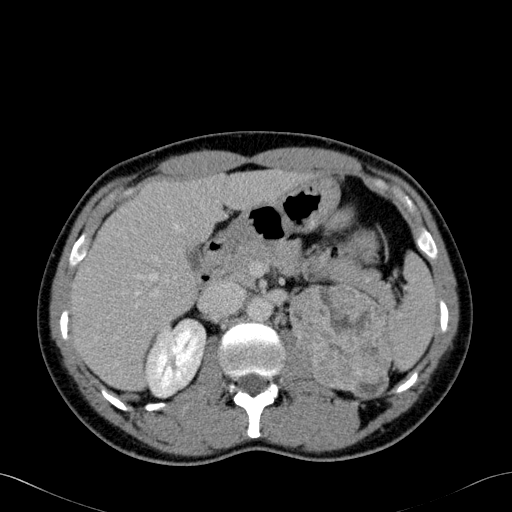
Picture 1: CT, axial slice, soft-tissue window (W 360, L 60).
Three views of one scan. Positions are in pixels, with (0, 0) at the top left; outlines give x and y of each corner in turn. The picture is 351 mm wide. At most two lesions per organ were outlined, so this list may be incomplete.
[{"finding": "mass in the left kidney", "details": "90 × 67 mm", "outline": "<outline>346 284 367 295 385 311 391 357 387 370 388 383 380 395 363 398 350 391 321 384 299 360 290 321 291 300 312 285</outline>"}]
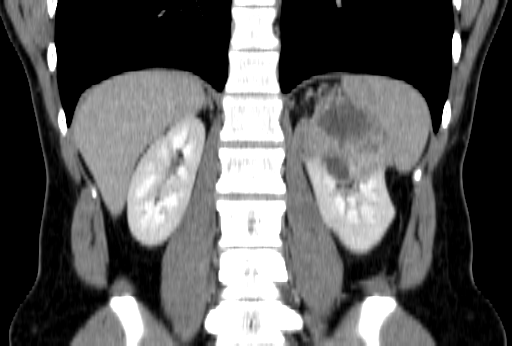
Picture 2: CT, coronal reformat, soft-tissue window.
[{"finding": "mass in the left kidney", "details": "69 mm in long axis", "outline": "<outline>328 92 346 92 362 101 376 115 391 146 388 165 369 178 355 180 347 187 339 187 336 180 320 173 317 167 304 160 293 141 296 124 302 118 311 116 318 100</outline>"}]
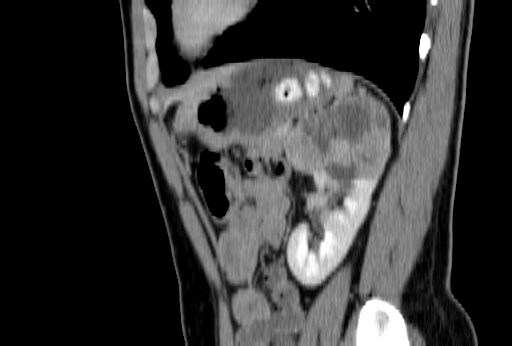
Picture 3: CT, sagittal reformat, soft-tissue window.
[{"finding": "mass in the left kidney", "details": "76 × 61 mm", "outline": "<outline>349 92 365 92 381 102 389 115 390 148 379 178 356 179 352 187 344 187 338 180 325 175 304 174 294 169 284 146 288 128 294 125 298 115 326 108</outline>"}]
Over the whole scan the mass in the left kidney measures 90 × 67 mm across and 66 mm from top to bottom, about 160 mL.